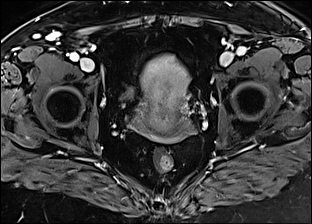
TECHNIQUE: Axial slice of a post-contrast fat-suppressed T1-weighted MRI.
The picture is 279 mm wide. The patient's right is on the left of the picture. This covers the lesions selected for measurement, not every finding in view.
FINDINGS: The picture shows the uterus with the tumor inside it, 7.1 × 4.4 cm.
IMPRESSION: Pathology of the tumor in the uterus: endometrioid endometrial carcinoma.